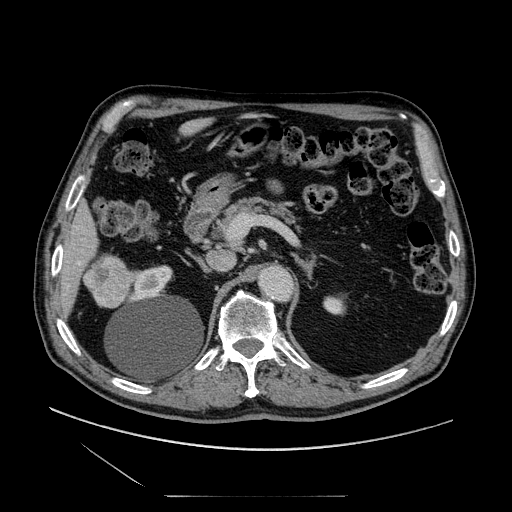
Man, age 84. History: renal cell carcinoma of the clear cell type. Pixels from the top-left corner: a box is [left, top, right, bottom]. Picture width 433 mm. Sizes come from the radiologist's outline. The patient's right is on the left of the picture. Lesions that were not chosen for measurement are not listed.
| Finding | Details | Position |
|---|---|---|
| Tumor in the right kidney | 4.6 × 4.1 cm | box [83, 254, 131, 307] |
| Left adrenal lesion | 1.3 cm in long axis | box [298, 259, 309, 271] |
Axial slice of a contrast-enhanced CT (venous phase), soft-tissue window (W 350, L 50).